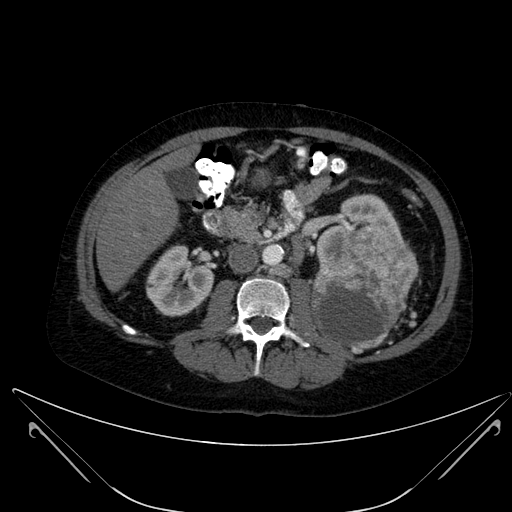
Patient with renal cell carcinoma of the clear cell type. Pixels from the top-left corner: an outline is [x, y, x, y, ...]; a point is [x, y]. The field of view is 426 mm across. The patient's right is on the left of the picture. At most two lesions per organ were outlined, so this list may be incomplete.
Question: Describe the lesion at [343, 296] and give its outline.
Answer: Mass in the left kidney, 10.8 × 7.8 cm; outline [381, 224, 399, 231, 415, 257, 418, 269, 395, 321, 382, 342, 373, 347, 352, 347, 322, 335, 316, 328, 311, 308, 312, 286, 320, 266, 355, 231, 368, 225].
Axial slice of a contrast-enhanced CT, soft-tissue window, mean of 3 thin slices.